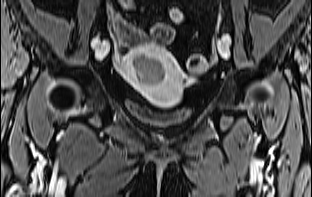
Fat-suppressed T1-weighted MRI, coronal reformat.
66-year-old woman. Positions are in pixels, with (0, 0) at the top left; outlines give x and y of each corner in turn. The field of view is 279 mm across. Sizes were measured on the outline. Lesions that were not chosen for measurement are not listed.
- Tumor-bearing uterus: 66 mm in long axis; <outline>156 43 164 45 185 75 181 81 182 97 176 104 168 108 151 104 116 70 132 45</outline>
Tissue diagnosis of the tumor in the uterus: endometrial carcinoma, endometrioid type.